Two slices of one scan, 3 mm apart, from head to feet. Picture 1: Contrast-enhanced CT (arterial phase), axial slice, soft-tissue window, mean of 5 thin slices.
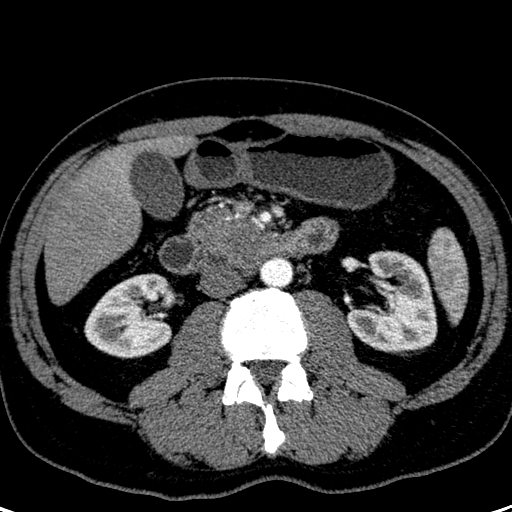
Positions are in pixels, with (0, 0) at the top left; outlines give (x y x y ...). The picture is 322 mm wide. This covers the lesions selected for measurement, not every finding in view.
FINDINGS: The picture shows a tumor in the head of the pancreas, 5.3 × 2.9 cm; outline (213 207 229 221 253 223 270 237 271 246 268 254 260 263 238 266 220 260 198 240 192 224 195 215 203 208).
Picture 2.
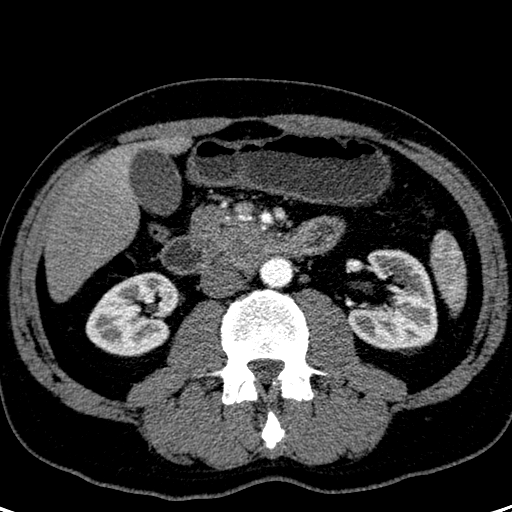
FINDINGS: A tumor in the head of the pancreas is seen (5.4 × 3.0 cm); outline (202 205 221 207 235 218 251 221 269 239 267 256 255 264 244 266 221 261 194 230 191 223 193 212).
IMPRESSION: Tissue diagnosis of the tumor in the head of the pancreas: ductal adenocarcinoma of the pancreas.